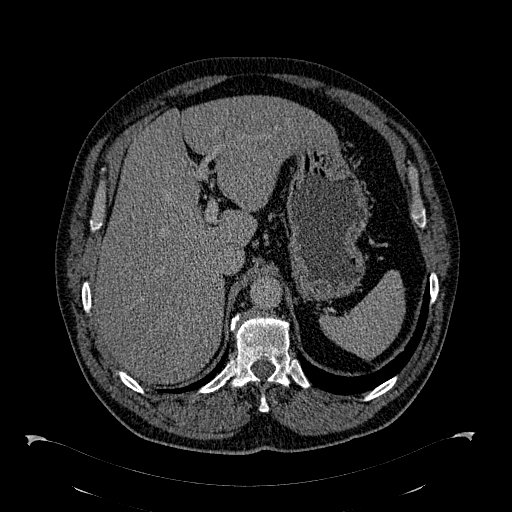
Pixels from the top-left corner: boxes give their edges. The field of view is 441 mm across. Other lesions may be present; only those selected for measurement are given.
The picture shows a lesion in the spine, 0.8 cm in long axis; box (left=277, top=354, right=283, bottom=363).
Axial slice of a contrast-enhanced CT, soft-tissue window.